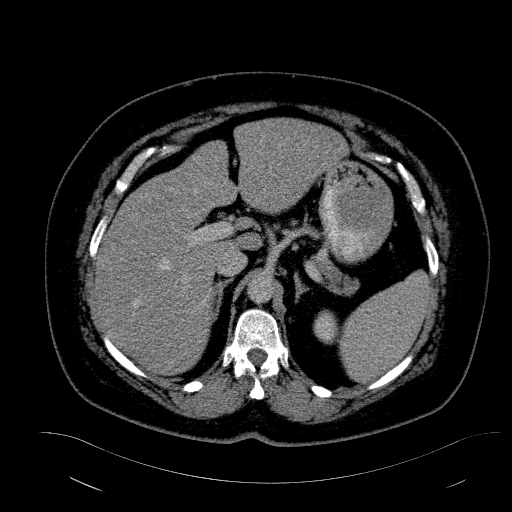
Picture 1: Axial slice of a CT, soft-tissue window (W 300, L 70).
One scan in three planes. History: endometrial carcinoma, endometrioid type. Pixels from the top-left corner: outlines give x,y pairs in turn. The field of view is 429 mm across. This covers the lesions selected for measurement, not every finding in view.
- Perihepatic lymph node: 16 mm in short axis; outline (246,232,252,232,258,233,261,236,263,242,258,249,249,250,240,247,236,243,235,239,236,236)
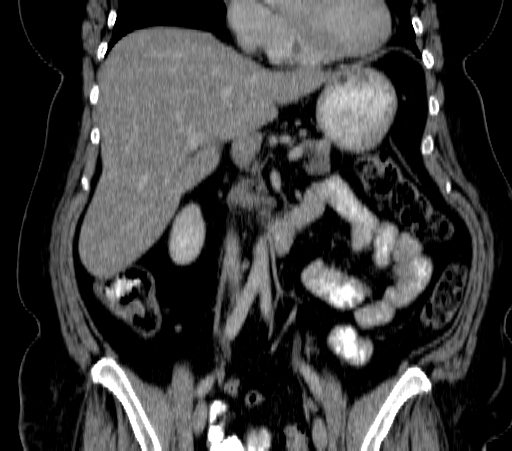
Picture 2: CT, coronal reformat, soft-tissue window.
- Perihepatic lymph node: 33 × 26 mm; outline (246,129,257,129,262,133,263,137,260,143,259,152,255,155,257,160,233,160,231,152,231,147,233,140)
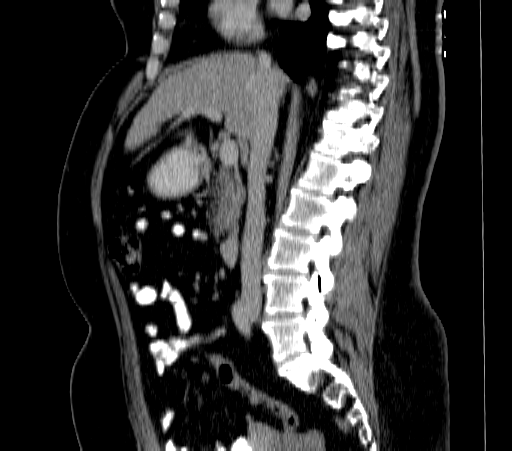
Picture 3: CT, sagittal reformat, soft-tissue window (W 300, L 70).
- Perihepatic lymph node: 22 × 8 mm; outline (238,136,244,137,248,147,248,156,245,160,241,160,236,138)
Over the whole scan the perihepatic lymph node measures 25 × 16 × 27 mm (long axis, short axis, height), about 5.5 mL.